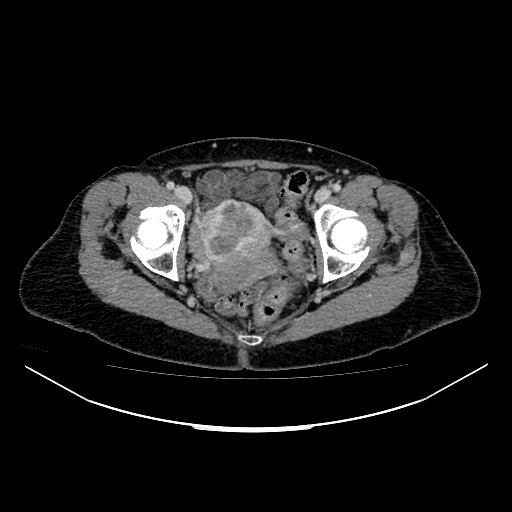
Venous-phase CT, axial slice, soft-tissue window (W 350, L 50), mean of 3 thin slices.
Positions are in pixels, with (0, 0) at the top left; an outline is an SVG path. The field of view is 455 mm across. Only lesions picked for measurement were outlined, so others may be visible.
- Uterus (wall and tumor together): 64 × 54 mm, averaging 80 HU; outline M231 199L245 202L258 209L269 225L268 246L227 265L209 262L205 256L201 235L202 220L206 212Z
Tissue diagnosis of the tumor in the uterus: endometrioid endometrial carcinoma.